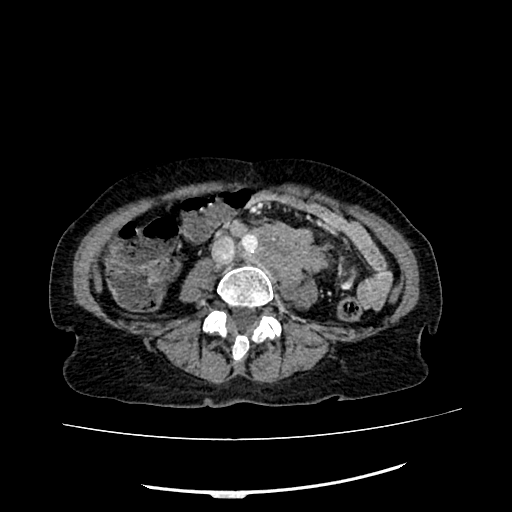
Contrast-enhanced CT, axial slice, soft-tissue window (W 360, L 60).
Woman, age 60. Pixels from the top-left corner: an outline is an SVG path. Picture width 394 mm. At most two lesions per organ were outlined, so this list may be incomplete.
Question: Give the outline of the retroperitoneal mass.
Answer: Outline M278 223L300 230L320 241L322 253L317 264L309 267L299 279L289 281L275 276L267 267L248 257V253L256 250L259 244L252 232L255 227Z, 58 × 45 mm.